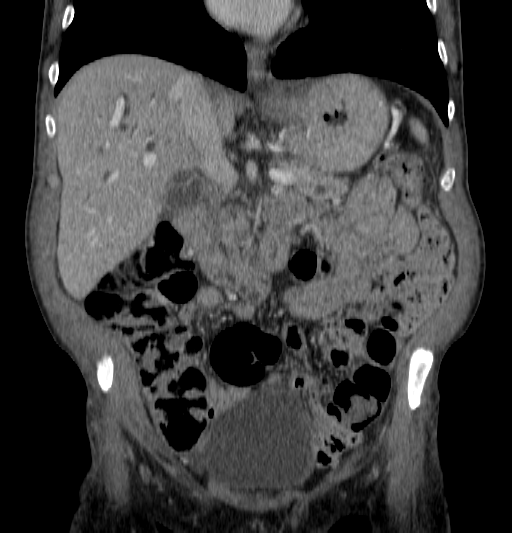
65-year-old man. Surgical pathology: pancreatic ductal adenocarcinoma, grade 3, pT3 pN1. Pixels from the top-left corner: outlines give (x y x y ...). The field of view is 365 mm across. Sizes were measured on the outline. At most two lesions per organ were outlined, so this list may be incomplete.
A pancreatic head mass is seen (45 mm in long axis, mean 75 HU); outline (223 205 239 205 245 208 243 215 248 219 252 230 248 237 243 239 245 246 252 249 251 257 246 263 228 263 224 260 226 253 222 248 223 242 217 236 217 230 221 225 212 220 209 214 221 209).
Coronal reformat of a venous-phase CT, soft-tissue window (W 450, L 110).